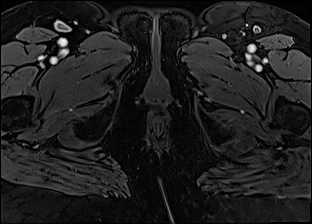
Picture 1: Axial slice of a post-contrast fat-suppressed T1-weighted MRI.
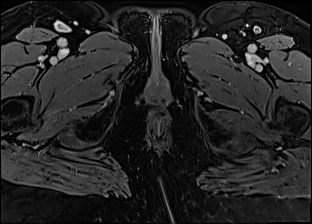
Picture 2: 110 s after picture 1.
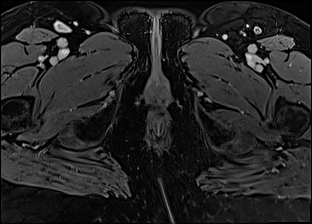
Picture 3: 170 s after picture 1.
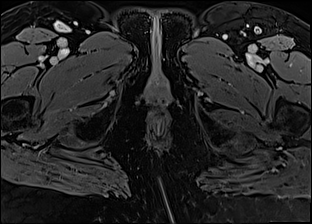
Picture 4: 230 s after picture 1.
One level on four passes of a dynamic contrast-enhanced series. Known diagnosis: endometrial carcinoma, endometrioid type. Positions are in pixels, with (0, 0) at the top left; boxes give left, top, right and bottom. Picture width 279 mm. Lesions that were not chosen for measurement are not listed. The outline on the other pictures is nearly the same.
[{"finding": "right inguinal lymph node", "details": "0.9 cm in short axis", "box": "<box>54 19 71 32</box>"}]
Signal of the right inguinal lymph node, relative to picture 1: 1.3× on picture 2, 1.3× on picture 3 and 1.3× on picture 4.